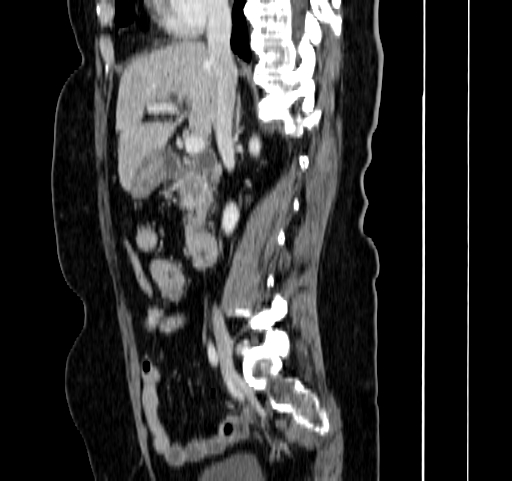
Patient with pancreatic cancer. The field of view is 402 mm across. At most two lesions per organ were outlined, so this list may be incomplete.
- Mass in the pancreas: 22 mm in long axis
Sagittal reformat of a contrast-enhanced CT, soft-tissue window.